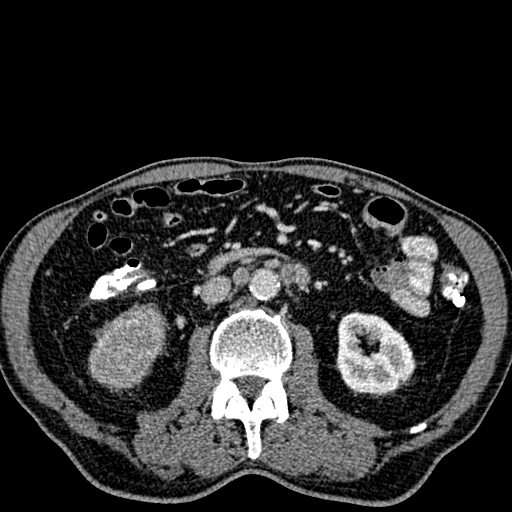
Picture 1: Contrast-enhanced CT (venous phase), axial slice, soft-tissue window (W 360, L 60).
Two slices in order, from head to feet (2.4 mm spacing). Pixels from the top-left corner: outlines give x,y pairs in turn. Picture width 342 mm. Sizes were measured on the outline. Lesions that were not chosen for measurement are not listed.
The outlined region in the right kidney is seen (65 × 42 mm, averaging 90 HU); outline (146,304,154,305,159,309,164,320,164,338,159,352,143,378,130,387,109,387,94,380,89,372,88,358,101,330,126,310).
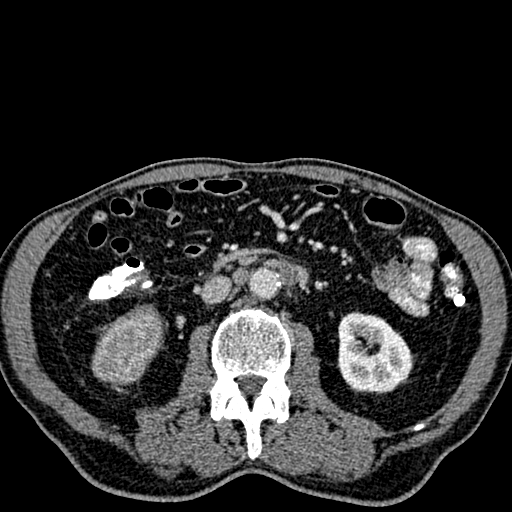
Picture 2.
The outlined region in the right kidney is seen (59 mm in long axis, mean 90 HU); outline (144,306,153,308,161,321,162,337,159,349,139,378,130,383,116,383,98,377,93,369,93,355,104,330,127,312).
Pathology of the tumor in the right kidney: clear cell renal cell carcinoma.